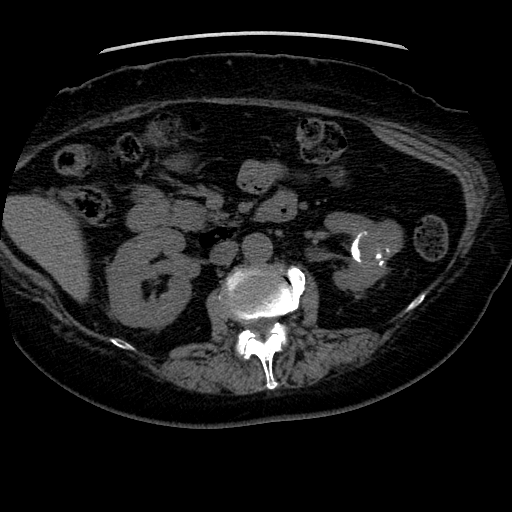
Picture 1: CT, axial slice, soft-tissue window (W 400, L 90).
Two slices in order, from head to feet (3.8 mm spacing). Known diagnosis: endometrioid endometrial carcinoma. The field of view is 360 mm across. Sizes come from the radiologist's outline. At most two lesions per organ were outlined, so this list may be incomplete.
- Lesion in the left kidney: 32 mm in long axis, about 105 HU
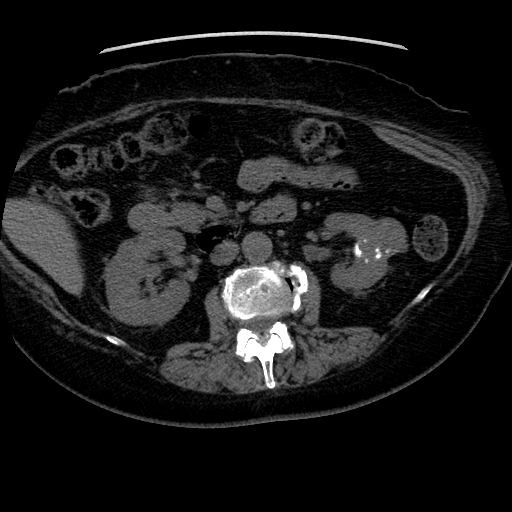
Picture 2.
- Lesion in the left kidney: 28 × 22 mm, averaging 70 HU